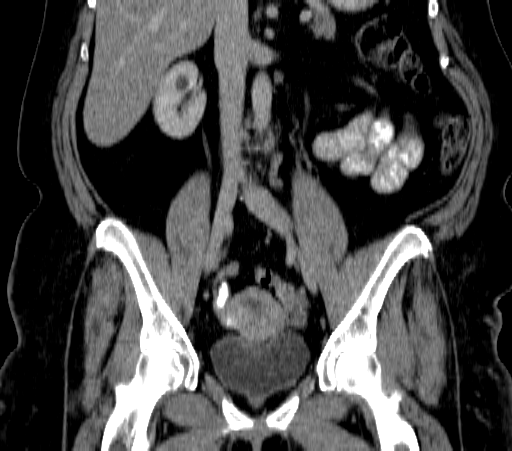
CT, coronal reformat, soft-tissue window (W 300, L 70).
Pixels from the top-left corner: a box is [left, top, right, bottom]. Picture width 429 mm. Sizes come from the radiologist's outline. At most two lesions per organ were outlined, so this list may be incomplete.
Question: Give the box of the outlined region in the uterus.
Answer: Box [239, 290, 271, 325], 3.2 × 2.2 cm.
The tumor in the uterus proved to be endometrial carcinoma, endometrioid type.